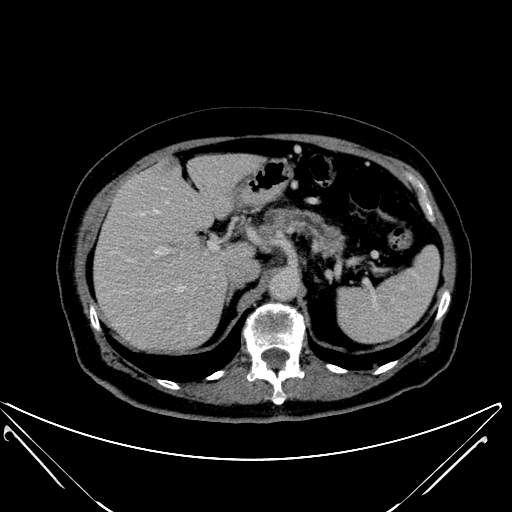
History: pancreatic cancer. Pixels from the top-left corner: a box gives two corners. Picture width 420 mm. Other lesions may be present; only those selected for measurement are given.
The picture shows the region outlined for the tumor in the pancreas, box x1=264 y1=209 x2=278 y2=224.
Contrast-enhanced CT, axial slice, soft-tissue window (W 300, L 70), mean of 3 thin slices.